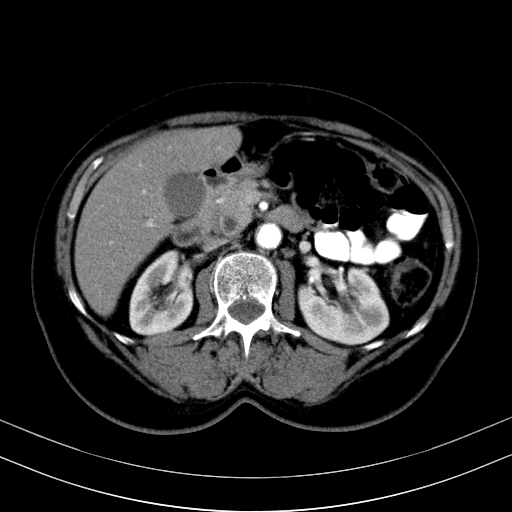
Contrast-enhanced CT, axial slice, soft-tissue window (W 300, L 70).
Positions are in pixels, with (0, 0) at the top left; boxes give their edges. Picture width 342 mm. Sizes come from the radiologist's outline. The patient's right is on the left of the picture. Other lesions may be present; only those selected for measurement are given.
[{"finding": "pancreatic head mass", "details": "1.4 × 1.0 cm, averaging 70 HU", "box": "(left=209, top=203, right=222, bottom=222)"}]
The pancreatic head mass proved to be pancreatic ductal adenocarcinoma.